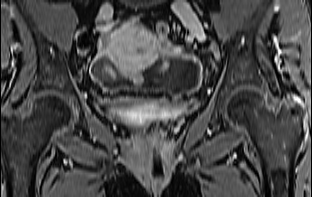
Post-contrast fat-suppressed T1-weighted MRI, coronal reformat.
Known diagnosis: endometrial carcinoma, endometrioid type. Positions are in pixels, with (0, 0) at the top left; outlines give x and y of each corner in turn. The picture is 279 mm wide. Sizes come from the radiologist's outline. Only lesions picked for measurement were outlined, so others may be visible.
- Tumor-bearing uterus: 5.8 × 4.2 cm; <outline>140 25 165 45 149 66 141 71 129 71 106 55 101 46 104 38 119 27</outline>